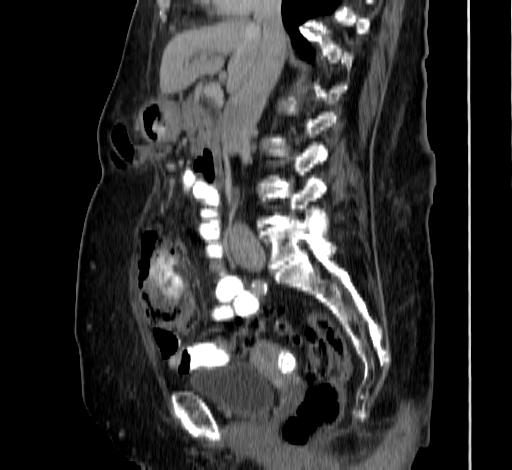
TECHNIQUE: Sagittal reformat of a contrast-enhanced CT, soft-tissue window.
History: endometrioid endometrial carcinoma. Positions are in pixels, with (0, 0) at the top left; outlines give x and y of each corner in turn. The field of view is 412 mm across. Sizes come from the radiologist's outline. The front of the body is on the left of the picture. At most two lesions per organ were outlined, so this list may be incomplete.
FINDINGS: The picture shows the tumor-bearing uterus, 6.5 × 3.5 cm; <outline>263 339 292 351 302 381 301 394 293 409 280 417 272 415 278 405 279 392 271 380 251 363 252 348</outline>.